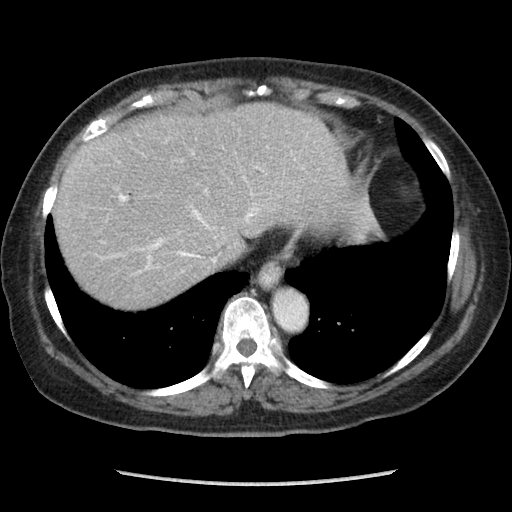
Picture 1: Axial slice of a contrast-enhanced CT, soft-tissue window.
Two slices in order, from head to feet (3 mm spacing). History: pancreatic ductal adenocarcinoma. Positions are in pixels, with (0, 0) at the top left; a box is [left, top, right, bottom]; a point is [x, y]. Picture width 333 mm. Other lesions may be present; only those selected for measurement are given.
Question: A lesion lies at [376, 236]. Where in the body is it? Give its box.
Answer: Edge of the hepatic lesion, 0.9 cm in long axis; box [365, 230, 378, 240].
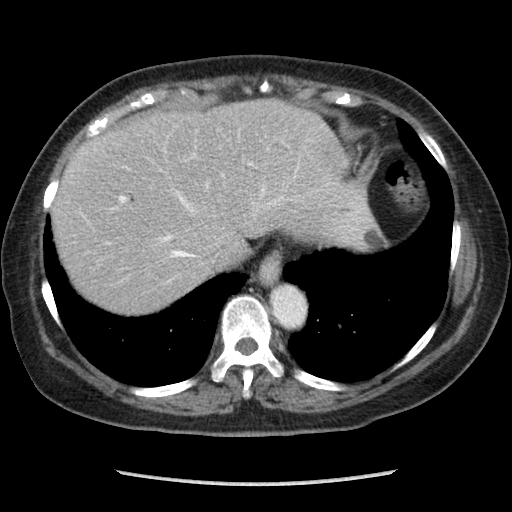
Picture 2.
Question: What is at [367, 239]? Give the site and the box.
Answer: Hepatic lesion, 1.5 × 1.1 cm; box [363, 229, 383, 249].